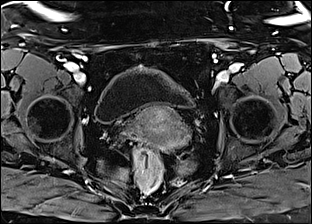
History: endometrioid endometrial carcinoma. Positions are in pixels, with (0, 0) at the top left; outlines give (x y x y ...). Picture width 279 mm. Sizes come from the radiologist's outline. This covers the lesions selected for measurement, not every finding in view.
The picture shows the outer part of the uterus, 32 × 28 mm; outline (156 106 169 108 173 113 175 119 175 127 172 134 168 136 160 137 147 132 144 128 142 121 142 115 145 109).
Axial slice of a post-contrast fat-suppressed T1-weighted MRI.